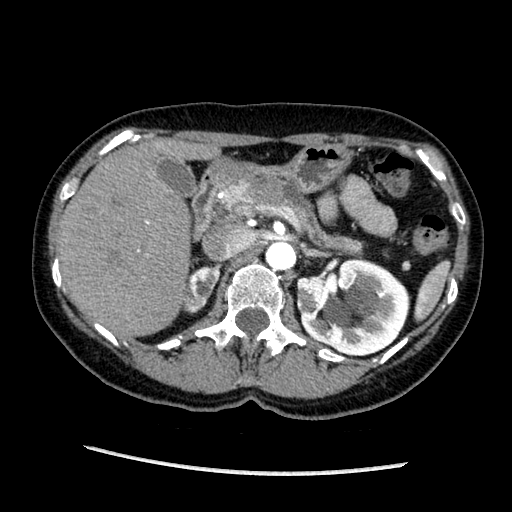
Picture 1: Contrast-enhanced CT (arterial phase), axial slice, soft-tissue window (W 350, L 50).
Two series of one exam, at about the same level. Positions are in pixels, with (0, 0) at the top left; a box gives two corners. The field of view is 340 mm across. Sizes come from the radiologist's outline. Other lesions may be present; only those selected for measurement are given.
FINDINGS: A pancreatic body mass is seen (32 mm in long axis, averaging 60 HU); box x1=246 y1=173 x2=291 y2=205.
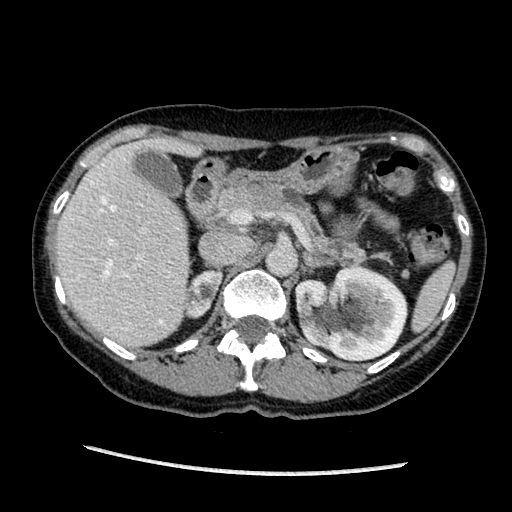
Picture 2: Venous-phase CT, axial slice, soft-tissue window (W 350, L 50).
FINDINGS: The picture shows a pancreatic body mass, 29 × 19 mm, averaging 80 HU; box x1=241 y1=184 x2=282 y2=210.
The pancreatic body mass measures 60 HU on picture 1 (arterial phase) and 80 HU on picture 2 (venous phase).
IMPRESSION: Tissue diagnosis of the pancreatic body mass: ductal adenocarcinoma of the pancreas.